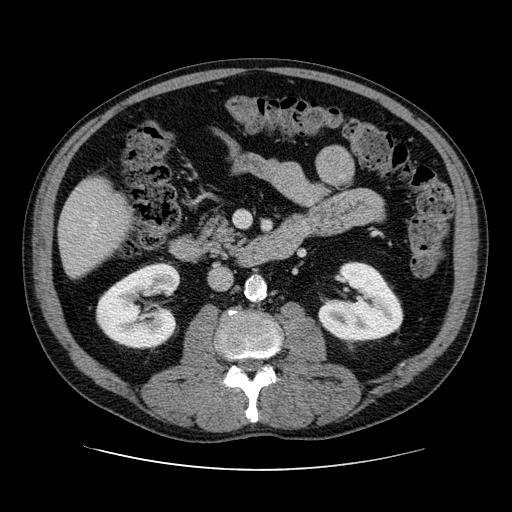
Picture 1: Contrast-enhanced CT, axial slice, soft-tissue window (W 350, L 50).
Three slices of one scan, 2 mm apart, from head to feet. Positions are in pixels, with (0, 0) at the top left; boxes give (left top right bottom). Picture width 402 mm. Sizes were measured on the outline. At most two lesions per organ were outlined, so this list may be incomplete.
Measured lesion:
- Lesion in the right kidney: 0.9 × 0.8 cm; box (166 277 176 287)
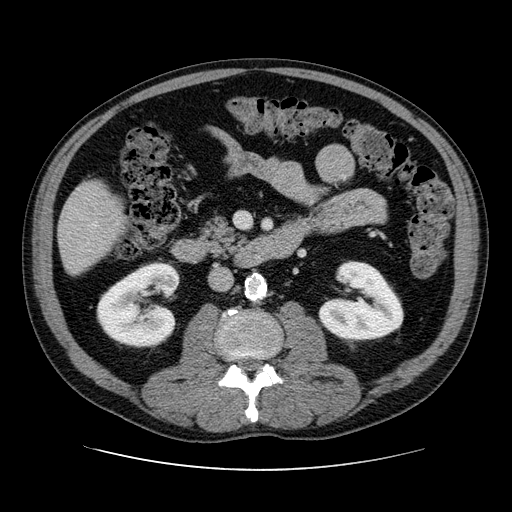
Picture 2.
- Lesion in the right kidney: 1.1 × 0.9 cm; box (165 276 177 288)
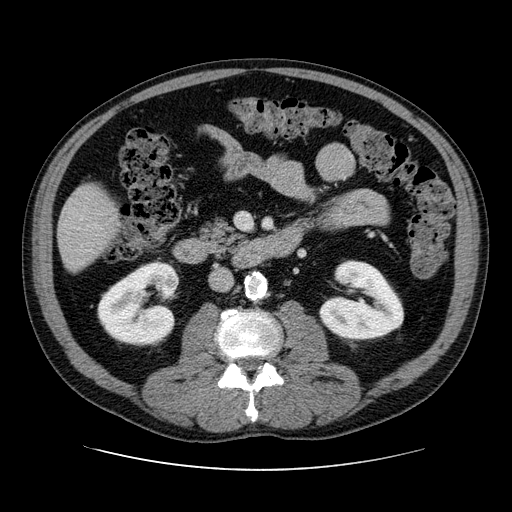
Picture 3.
- Lesion in the right kidney: 1.2 × 1.1 cm; box (164 275 177 288)